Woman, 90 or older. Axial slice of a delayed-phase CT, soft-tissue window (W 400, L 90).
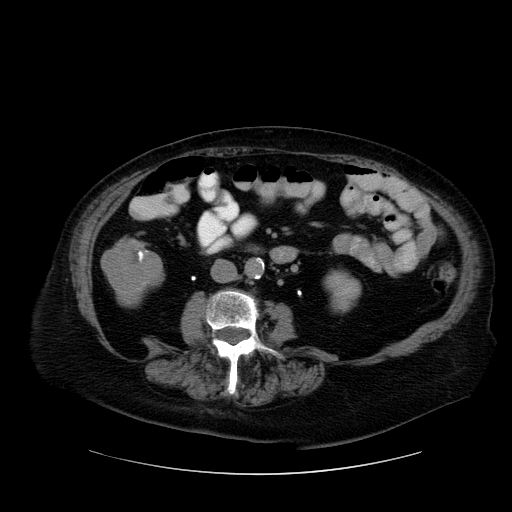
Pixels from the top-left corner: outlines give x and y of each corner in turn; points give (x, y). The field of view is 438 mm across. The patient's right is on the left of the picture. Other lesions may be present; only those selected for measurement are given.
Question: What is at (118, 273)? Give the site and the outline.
Answer: Mass in the right kidney, 60 mm in long axis, averaging 75 HU; <outline>132 237 139 241 144 248 159 258 163 268 161 279 147 288 140 302 132 306 119 303 113 287 100 264 103 254 119 238</outline>.
The mass in the right kidney proved to be renal cell carcinoma of the clear cell type.